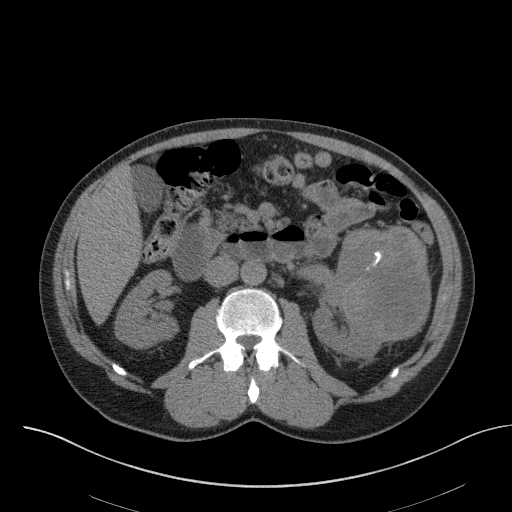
Picture 1: Axial slice of a CT without IV contrast, soft-tissue window.
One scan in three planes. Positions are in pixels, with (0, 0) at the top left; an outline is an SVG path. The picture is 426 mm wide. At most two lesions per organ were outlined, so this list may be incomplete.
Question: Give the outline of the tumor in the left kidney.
Answer: Outline M402 227L414 232L425 251L430 304L425 319L412 335L402 339L387 340L356 325L341 310L335 296L334 276L343 242L350 233Z, 9.9 cm in long axis.
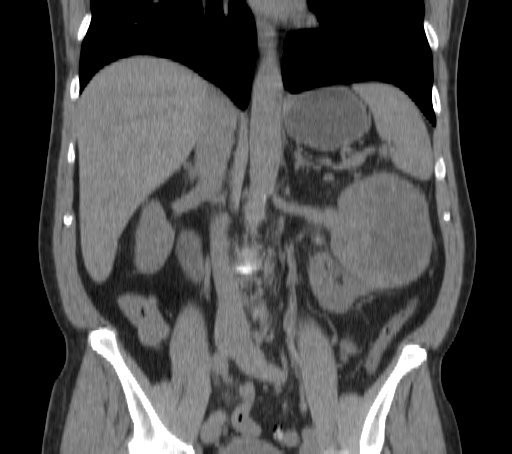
Picture 2: Coronal reformat of a CT without IV contrast, soft-tissue window.
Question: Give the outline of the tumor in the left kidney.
Answer: Outline M371 173H392L409 181L423 198L431 235L428 261L422 272L414 280L388 291H376L352 276L332 249L331 232L340 195L353 181Z, 10.0 × 8.4 cm.
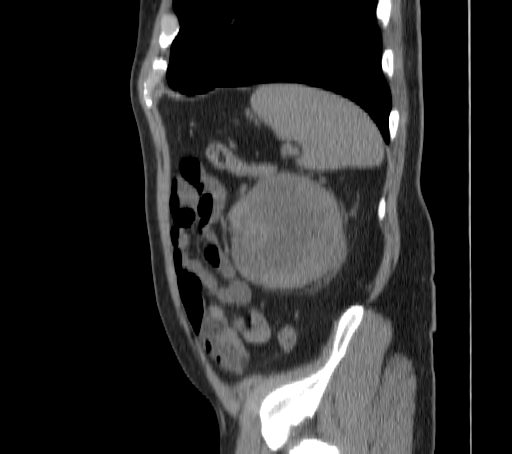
Picture 3: CT without IV contrast, sagittal reformat, soft-tissue window.
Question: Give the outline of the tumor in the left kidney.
Answer: Outline M278 173H301L309 177L332 195L340 214L337 242L328 266L315 280L289 291H266L239 272L232 251L233 235L228 214L238 199L247 193L261 177H272Z, 10.3 × 9.4 cm.
Whole tumor in the left kidney: 10.1 × 8.5 × 9.9 cm (long axis, short axis, height); volume about 430 mL.
Pathology of the tumor in the left kidney: clear cell renal cell carcinoma.